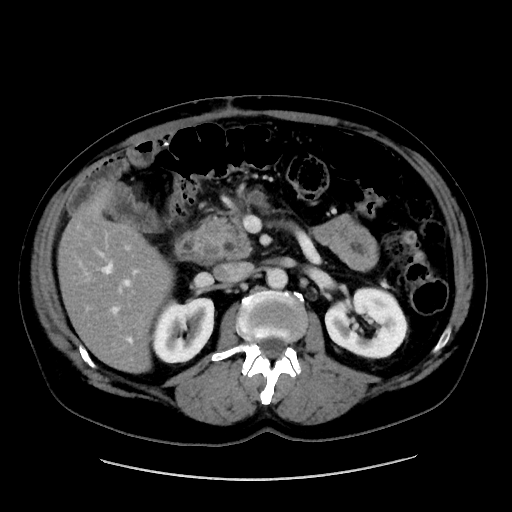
Contrast-enhanced CT (venous phase), axial slice, soft-tissue window.
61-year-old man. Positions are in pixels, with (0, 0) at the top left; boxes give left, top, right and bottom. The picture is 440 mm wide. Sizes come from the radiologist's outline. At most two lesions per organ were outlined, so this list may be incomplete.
- Pancreatic mass: 1.7 × 1.3 cm; <box>202 241 220 256</box>